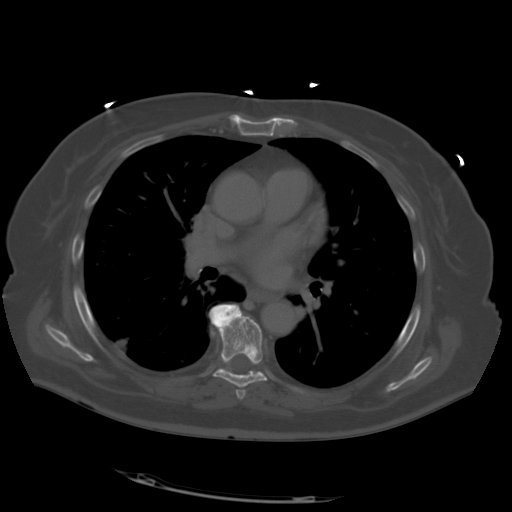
Picture 1: Axial slice of a CT, bone window (W 1800, L 400), mean of 3 thin slices.
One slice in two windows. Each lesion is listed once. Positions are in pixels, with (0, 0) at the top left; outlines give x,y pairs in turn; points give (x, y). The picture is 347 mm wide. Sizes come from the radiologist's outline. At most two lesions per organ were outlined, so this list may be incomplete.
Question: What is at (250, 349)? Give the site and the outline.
Answer: Lesion in the spine, 13 mm in long axis; outline (251,343,257,349,256,357,254,360,251,360,243,351,245,344).
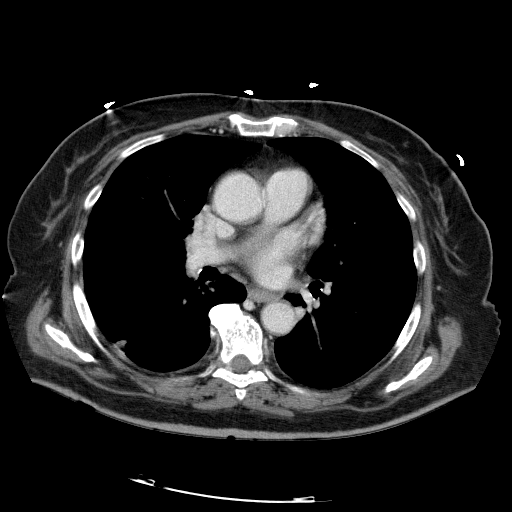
Picture 2: Axial slice of a contrast-enhanced CT through the chest, soft-tissue window, mean of 3 thin slices.
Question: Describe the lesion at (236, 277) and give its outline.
Answer: Outer part of the mediastinal lymph node, 3 mm in short axis; outline (231,273,234,273,243,277,246,279,247,283,245,283,232,276).